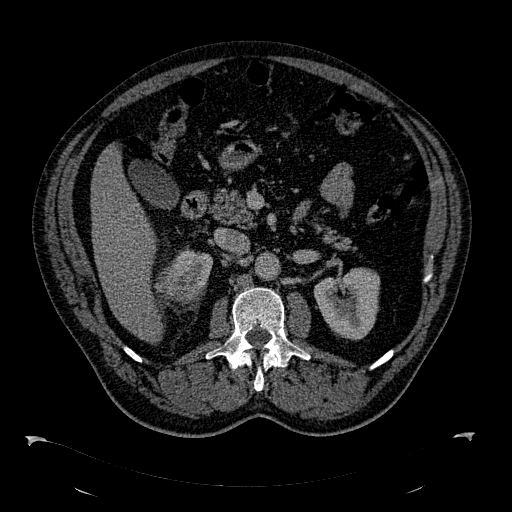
Picture 1: Contrast-enhanced CT, axial slice, soft-tissue window (W 450, L 110).
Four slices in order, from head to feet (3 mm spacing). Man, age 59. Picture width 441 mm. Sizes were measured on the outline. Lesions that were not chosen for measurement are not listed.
The picture shows the outer part of the tumor in the right kidney, 3.8 × 3.5 cm.
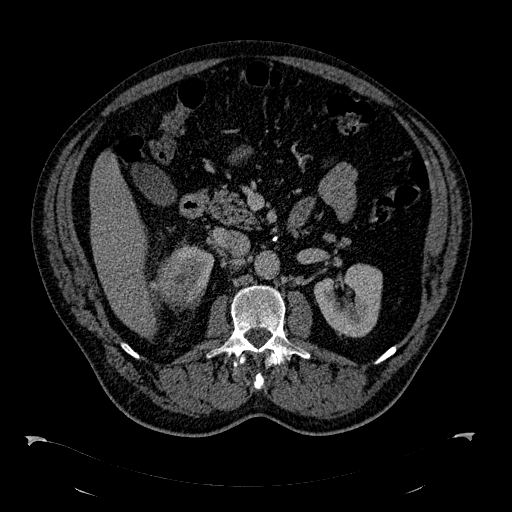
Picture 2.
Edge of the tumor in the right kidney: 4.7 × 4.3 cm.
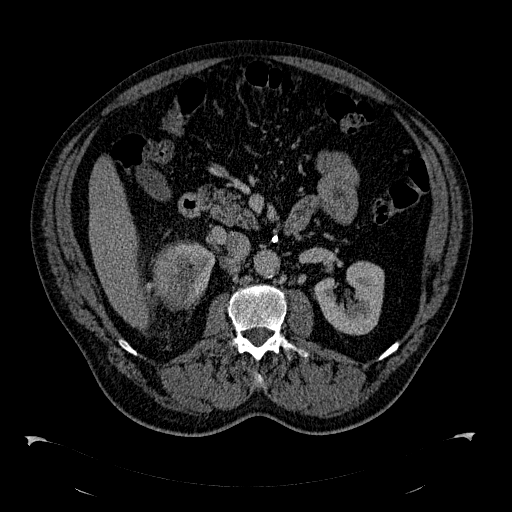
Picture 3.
The outer part of the tumor in the right kidney is seen (5.6 cm in long axis).
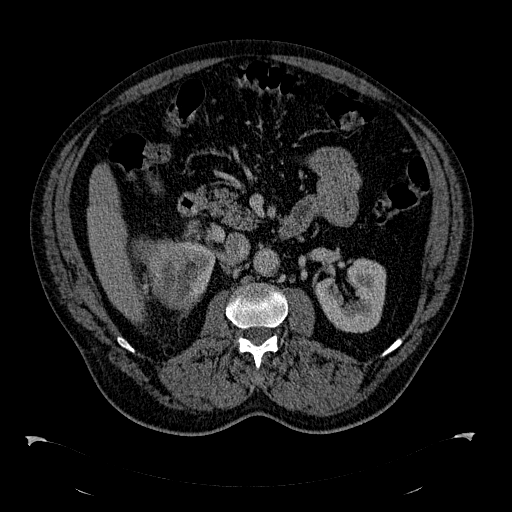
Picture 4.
A tumor in the right kidney is seen (7.5 × 5.4 cm, about 55 HU).
The tumor in the right kidney proved to be clear cell RCC.